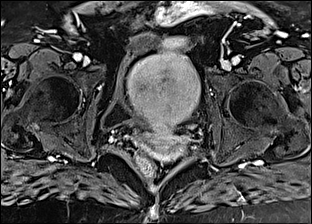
Post-contrast fat-suppressed T1-weighted MRI, axial slice.
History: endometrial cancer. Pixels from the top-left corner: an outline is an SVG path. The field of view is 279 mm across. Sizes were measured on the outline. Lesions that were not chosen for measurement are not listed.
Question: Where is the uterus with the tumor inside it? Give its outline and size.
Answer: Outline M176 53L187 56L194 66L200 96L194 109L174 129L187 144L188 149L177 159L162 161L139 150L133 142L134 135L152 129L129 101L126 80L130 70L141 60L156 54Z, 98 × 67 mm.